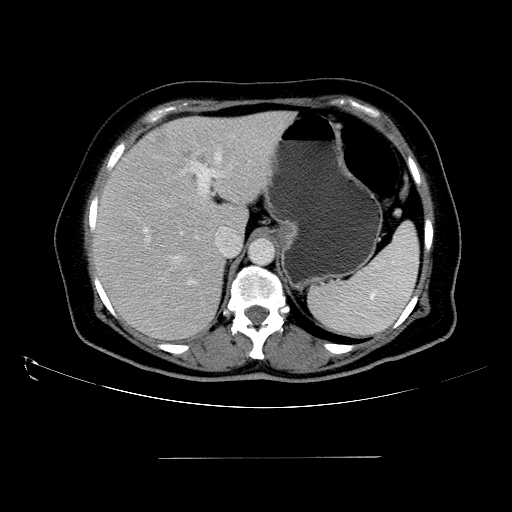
Contrast-enhanced CT, axial slice, soft-tissue window (W 300, L 70), mean of 3 thin slices.
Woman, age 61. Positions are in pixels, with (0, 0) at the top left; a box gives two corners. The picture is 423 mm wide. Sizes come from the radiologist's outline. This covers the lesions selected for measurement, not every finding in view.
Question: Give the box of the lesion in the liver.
Answer: Box x1=155 y1=128 x2=167 y2=145, 15 × 10 mm.